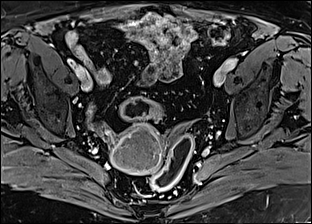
Picture 1: Post-contrast fat-suppressed T1-weighted MRI, axial slice.
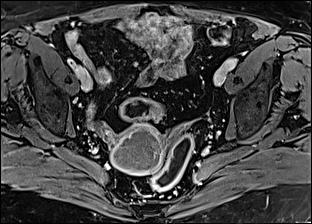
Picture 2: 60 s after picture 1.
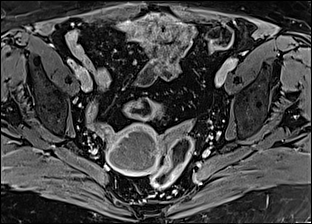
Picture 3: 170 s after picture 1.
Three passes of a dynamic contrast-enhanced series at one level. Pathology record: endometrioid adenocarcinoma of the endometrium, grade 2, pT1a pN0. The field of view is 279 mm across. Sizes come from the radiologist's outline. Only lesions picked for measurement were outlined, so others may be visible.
A uterine tumor is seen (4.4 × 3.6 cm).